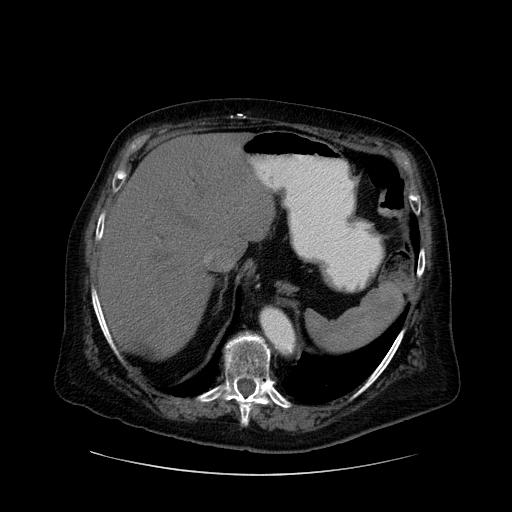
Picture 1: Contrast-enhanced CT, axial slice, soft-tissue window.
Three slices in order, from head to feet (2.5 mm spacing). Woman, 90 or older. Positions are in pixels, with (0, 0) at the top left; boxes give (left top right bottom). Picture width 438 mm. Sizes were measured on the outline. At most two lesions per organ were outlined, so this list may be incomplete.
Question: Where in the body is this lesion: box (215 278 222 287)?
Answer: Outer part of the right adrenal lesion, 9 × 6 mm.
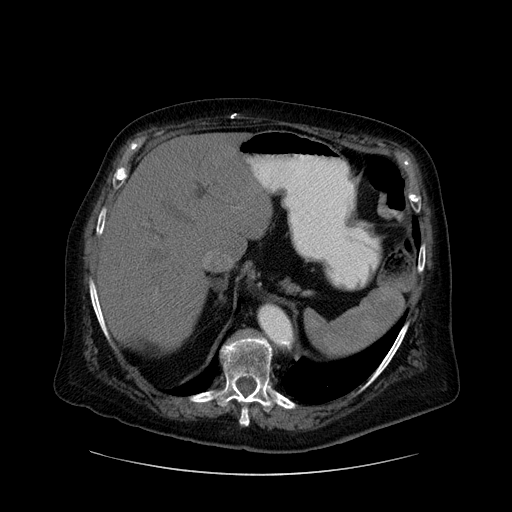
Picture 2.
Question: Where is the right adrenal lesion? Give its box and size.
Answer: Box (210 278 227 291), 16 × 12 mm.
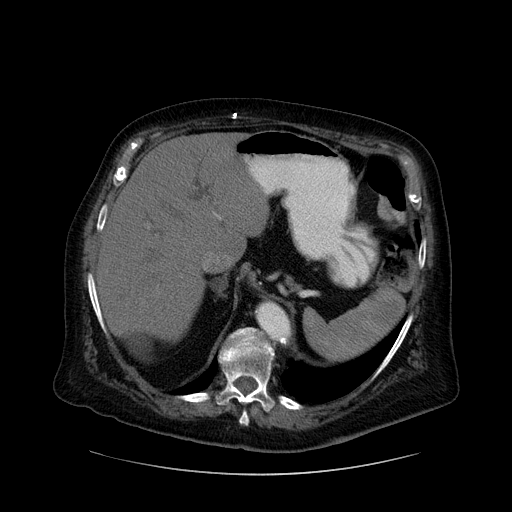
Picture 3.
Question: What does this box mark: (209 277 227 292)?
Answer: Right adrenal lesion, 16 mm in long axis.